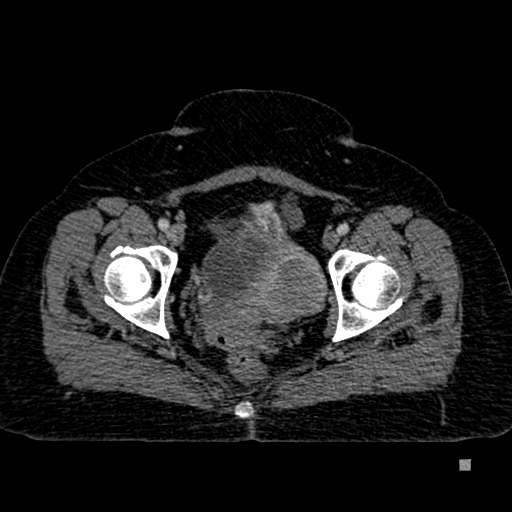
Picture 1: Axial slice of a venous-phase CT, soft-tissue window.
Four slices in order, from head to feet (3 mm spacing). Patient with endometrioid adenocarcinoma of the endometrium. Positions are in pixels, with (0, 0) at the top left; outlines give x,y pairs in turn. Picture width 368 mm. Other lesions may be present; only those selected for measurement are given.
The uterus is seen (11.3 cm in long axis); outline (271,200,277,205,278,221,286,236,314,254,327,278,326,297,321,307,308,319,258,324,257,327,270,334,270,341,266,346,223,349,207,334,196,297,198,269,206,252,217,243,208,222,213,217,239,213,247,201).
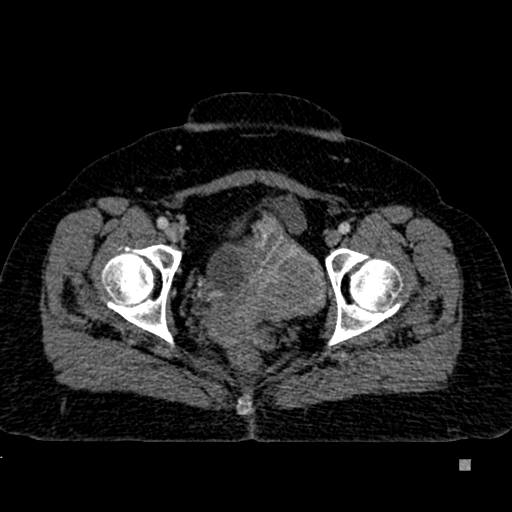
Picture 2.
Edge of the uterus: 10.1 × 8.5 cm; outline (266,213,276,214,294,241,317,258,326,281,325,298,310,316,265,323,264,328,275,341,270,348,246,342,229,344,217,341,209,331,207,317,208,304,205,278,209,263,222,248,247,236,257,220).
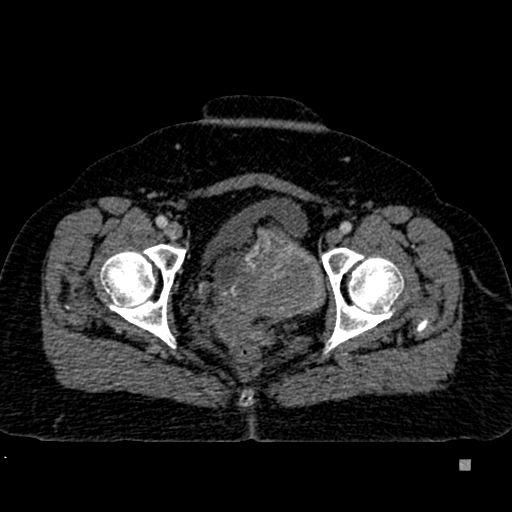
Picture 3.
The picture shows the edge of the uterus, 9.0 × 7.9 cm; outline (257,228,275,228,317,259,324,275,326,293,324,300,313,312,295,316,255,318,256,326,274,333,275,336,270,343,264,344,251,340,236,343,225,342,215,325,217,299,213,274,223,258,246,253,250,248).
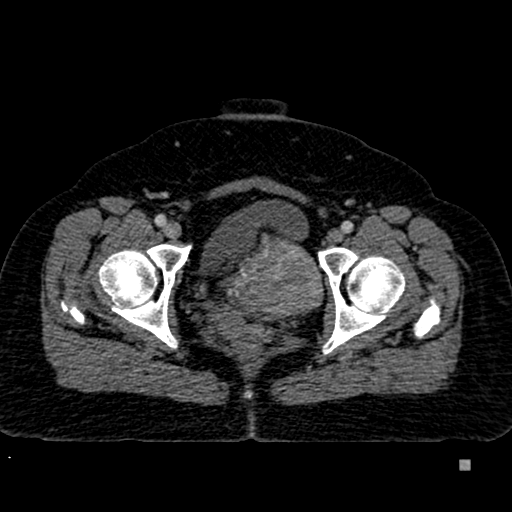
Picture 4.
The picture shows the outer part of the uterus, 8.9 × 6.7 cm; outline (273,234,302,246,323,276,325,296,317,310,284,321,263,321,248,314,242,317,270,331,272,337,263,342,233,340,213,332,207,317,208,310,224,298,222,287,242,261,257,251,261,235).